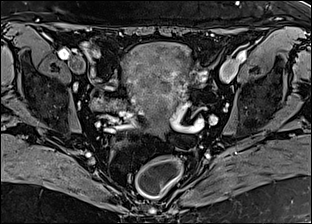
Picture 1: Axial slice of a post-contrast fat-suppressed T1-weighted MRI.
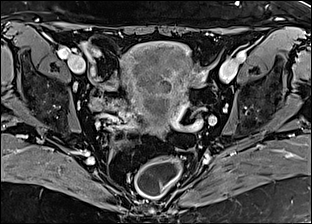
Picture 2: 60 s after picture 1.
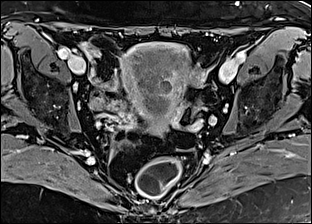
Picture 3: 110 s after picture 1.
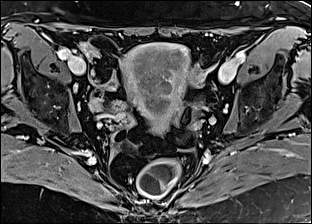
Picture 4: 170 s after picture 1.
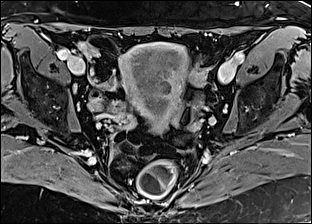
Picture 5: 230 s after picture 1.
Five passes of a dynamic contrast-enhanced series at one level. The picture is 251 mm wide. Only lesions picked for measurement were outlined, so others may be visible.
- Tumor-bearing uterus: 7.4 × 5.7 cm
Pathology of the tumor in the uterus: endometrial carcinoma, endometrioid type.